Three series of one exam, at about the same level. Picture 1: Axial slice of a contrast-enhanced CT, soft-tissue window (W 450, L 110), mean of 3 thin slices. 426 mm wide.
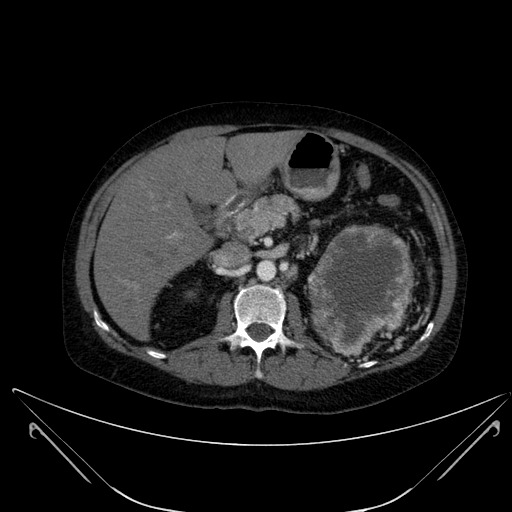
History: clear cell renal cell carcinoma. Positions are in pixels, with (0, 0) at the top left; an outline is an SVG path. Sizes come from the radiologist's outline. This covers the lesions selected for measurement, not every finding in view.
- Left renal mass: 11.1 × 8.7 cm, averaging 50 HU; outline M350 226H379L396 234L408 248L413 275L411 300L398 326L379 330L356 354H343L334 350L313 326L308 278L331 239Z
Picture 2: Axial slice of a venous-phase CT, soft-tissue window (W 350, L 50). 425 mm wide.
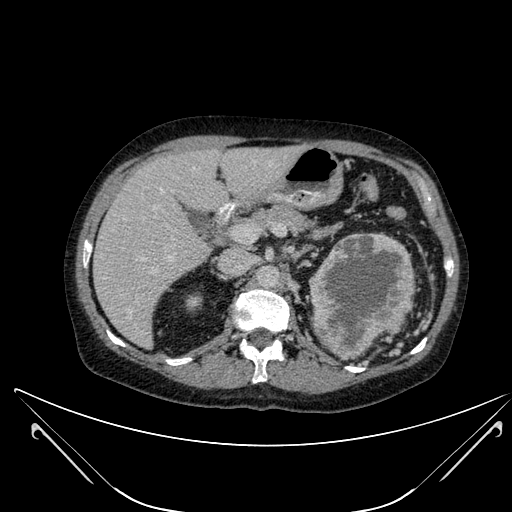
- Left renal mass: 10.8 × 8.6 cm, about 50 HU; outline M355 234L384 235L401 244L409 256L413 276L411 305L397 331L382 332L359 355L342 357L331 352L315 332L310 279L339 240Z
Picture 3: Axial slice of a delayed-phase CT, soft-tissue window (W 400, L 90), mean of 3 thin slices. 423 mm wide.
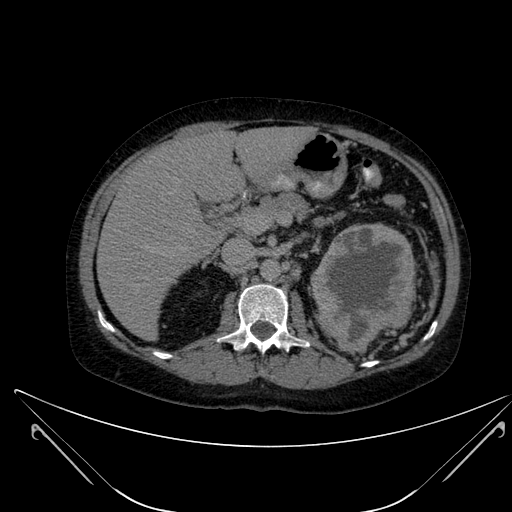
- Left renal mass: 10.9 cm in long axis, mean 50 HU; outline M355 224L384 225L401 234L411 245L416 297L404 325L382 328L363 351H346L340 349L320 325L311 277L341 230Z
The left renal mass measures 50 HU on picture 1, 50 HU on picture 2 (venous phase) and 50 HU on picture 3 (delayed phase).